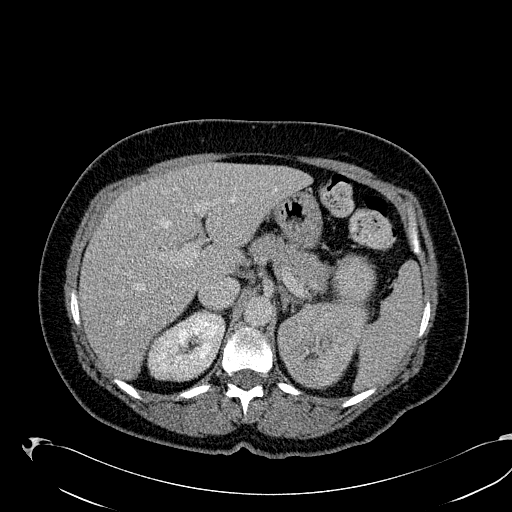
Picture 1: Axial slice of a CT, soft-tissue window (W 360, L 60).
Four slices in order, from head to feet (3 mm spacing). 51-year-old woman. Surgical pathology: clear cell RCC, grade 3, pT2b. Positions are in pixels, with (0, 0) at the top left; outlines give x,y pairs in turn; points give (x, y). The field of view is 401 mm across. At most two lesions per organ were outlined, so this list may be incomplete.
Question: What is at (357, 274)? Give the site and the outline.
Answer: Outer part of the mass in the left kidney, 41 × 34 mm; outline (351,255,359,255,366,258,372,264,375,272,375,284,370,298,365,303,355,306,349,306,342,303,333,287,333,274,337,264,342,258).
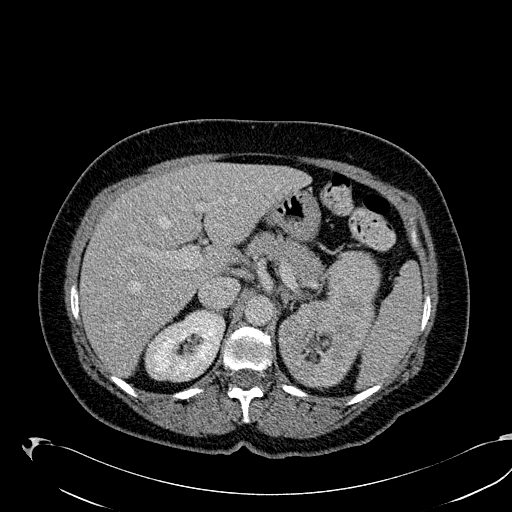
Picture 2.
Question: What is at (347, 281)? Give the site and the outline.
Answer: Outer part of the mass in the left kidney, 56 × 40 mm; outline (355,250,368,253,376,260,379,268,379,281,371,314,354,321,343,319,330,307,328,281,335,260,342,254).
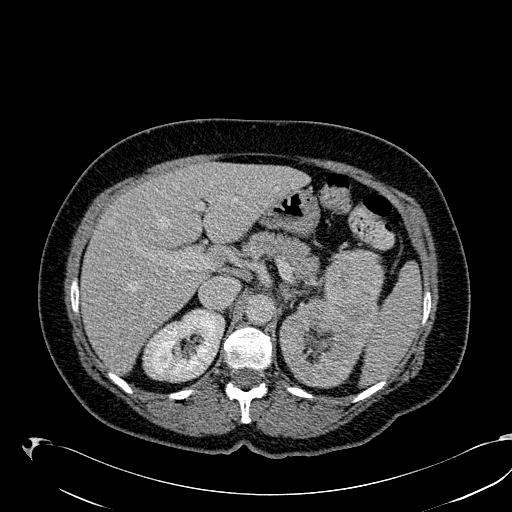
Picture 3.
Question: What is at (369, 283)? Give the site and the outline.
Answer: Edge of the mass in the left kidney, 64 × 46 mm; outline (353,250,376,254,383,268,377,318,373,325,363,329,349,329,336,323,327,311,324,295,327,266,338,254).
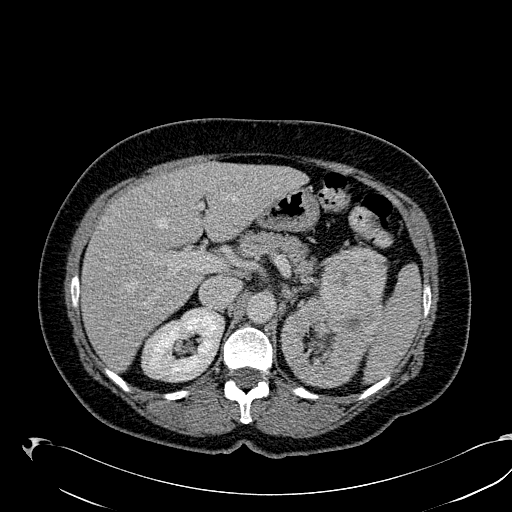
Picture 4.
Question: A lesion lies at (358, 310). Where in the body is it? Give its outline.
Answer: Mass in the left kidney, 71 mm in long axis; outline (353,248,373,250,384,256,387,264,379,323,373,333,359,338,344,335,331,327,324,314,321,294,322,275,330,260,339,252).